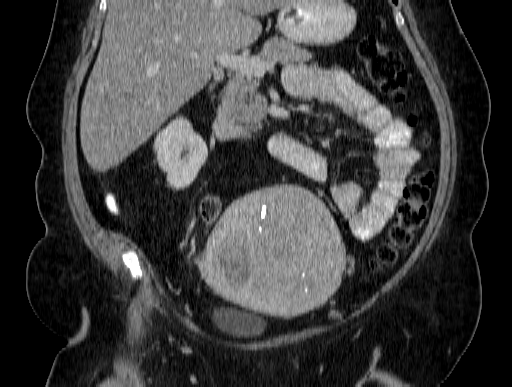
Coronal reformat of a contrast-enhanced CT, soft-tissue window.
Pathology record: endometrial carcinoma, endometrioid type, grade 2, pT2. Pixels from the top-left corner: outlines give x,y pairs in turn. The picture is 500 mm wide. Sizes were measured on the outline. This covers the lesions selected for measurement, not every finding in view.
The picture shows the uterus with the tumor inside it, 144 × 132 mm; outline (277,184,297,184,322,200,336,227,345,255,344,272,337,290,320,306,293,318,254,312,226,300,224,295,205,282,199,266,213,228,232,203,244,194).